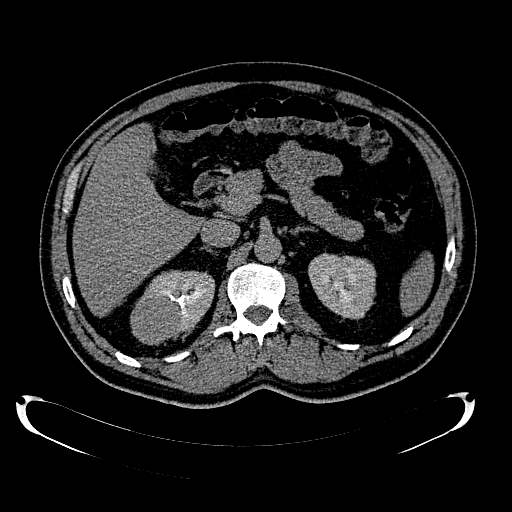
Picture 1: Contrast-enhanced CT (delayed phase), axial slice, soft-tissue window.
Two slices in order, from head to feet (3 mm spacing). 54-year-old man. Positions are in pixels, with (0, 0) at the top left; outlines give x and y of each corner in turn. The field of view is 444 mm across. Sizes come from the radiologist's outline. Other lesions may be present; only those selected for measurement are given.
FINDINGS: The picture shows a tumor in the right kidney, 4.7 cm in long axis; <outline>151 291 161 292 177 302 181 311 181 324 177 332 158 343 148 343 136 338 130 324 131 313 136 300</outline>.
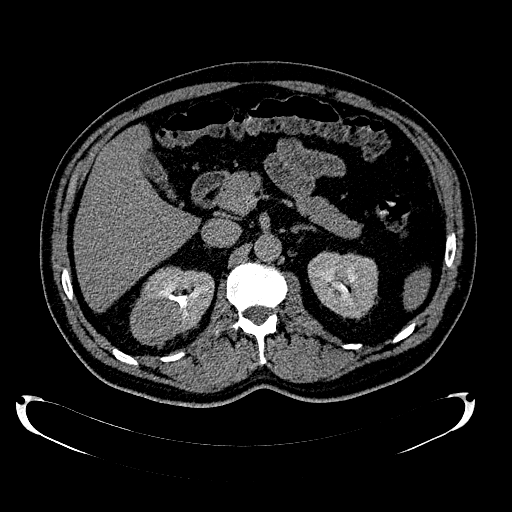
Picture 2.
FINDINGS: The picture shows a tumor in the right kidney, 4.7 cm in long axis; <outline>148 292 163 295 176 302 181 311 182 322 179 330 158 343 140 341 133 334 130 326 130 314 139 296</outline>.
IMPRESSION: Pathology of the tumor in the right kidney: clear cell renal cell carcinoma.